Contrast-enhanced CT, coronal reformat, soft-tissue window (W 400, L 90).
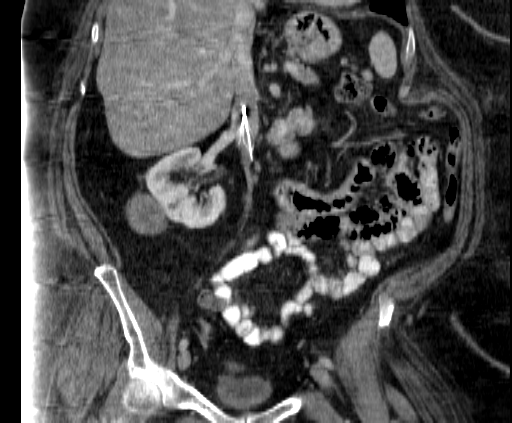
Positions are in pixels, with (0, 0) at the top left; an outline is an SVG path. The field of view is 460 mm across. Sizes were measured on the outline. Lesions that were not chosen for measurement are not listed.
- Right renal mass: 4.4 × 3.6 cm; outline M134 192H146L157 198L164 206L167 223L161 233L153 236H144L133 230L129 224L126 216V207Z